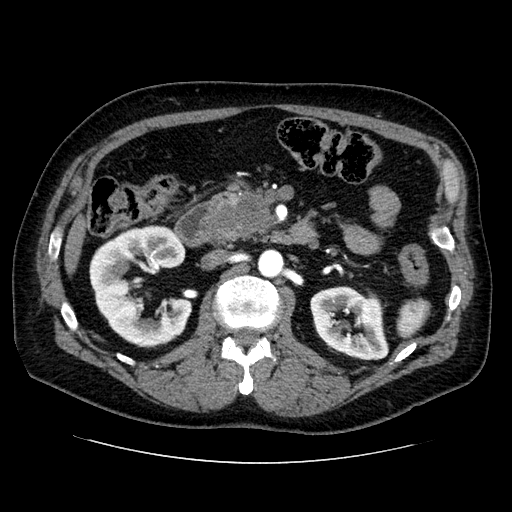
Picture 1: Contrast-enhanced CT (arterial phase), axial slice, soft-tissue window.
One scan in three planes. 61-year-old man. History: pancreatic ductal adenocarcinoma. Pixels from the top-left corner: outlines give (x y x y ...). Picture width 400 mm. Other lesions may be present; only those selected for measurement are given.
FINDINGS: Tumor in the head of the pancreas: 4.9 cm in long axis; outline (245 192 254 192 260 195 271 217 266 228 243 235 219 234 213 232 210 225 211 217 219 206 235 200).
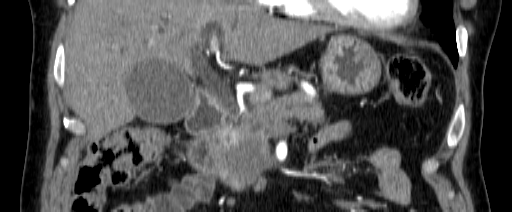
Picture 2: Coronal reformat of an arterial-phase CT, soft-tissue window (W 350, L 50).
FINDINGS: The picture shows a tumor in the head of the pancreas, 4.7 cm in long axis; outline (253 130 264 130 269 152 274 157 269 161 272 167 266 169 261 175 245 175 239 172 242 168 224 170 224 166 216 162 215 151 223 146 234 144 235 138).
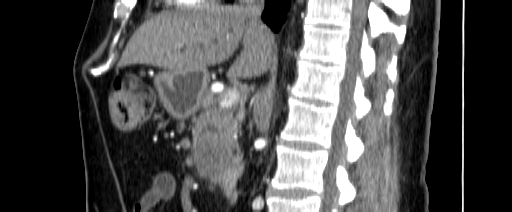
Picture 3: Sagittal reformat of a contrast-enhanced CT (arterial phase), soft-tissue window.
FINDINGS: Tumor in the head of the pancreas: 4.1 cm in long axis; outline (194 128 206 128 218 135 229 136 226 138 229 144 228 149 232 152 227 165 218 171 216 175 200 175 197 169 199 166 195 162 196 156 192 151 196 146 193 141 196 134).
Over the whole scan the tumor in the head of the pancreas measures 5.0 × 3.3 × 3.8 cm (long axis, short axis, height), about 24 mL.